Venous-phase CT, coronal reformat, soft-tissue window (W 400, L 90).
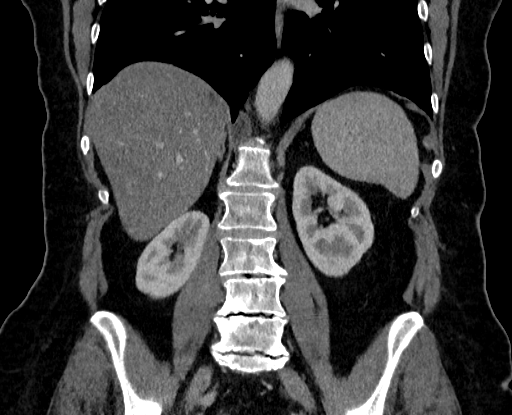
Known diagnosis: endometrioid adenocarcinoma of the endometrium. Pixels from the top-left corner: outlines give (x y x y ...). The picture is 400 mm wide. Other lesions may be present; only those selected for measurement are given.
FINDINGS: The picture shows a lymph node, 2.6 × 1.5 cm; outline (246 113 249 118 251 132 246 141 241 144 235 144 232 140 232 128 238 114).